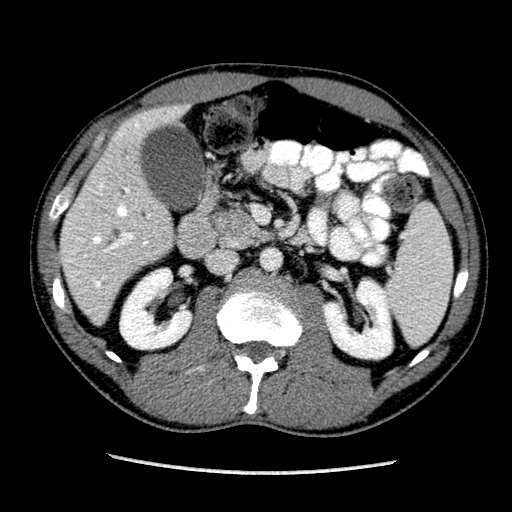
Axial slice of a CT, soft-tissue window.
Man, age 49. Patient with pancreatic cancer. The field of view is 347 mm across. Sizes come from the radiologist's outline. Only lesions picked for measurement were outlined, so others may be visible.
A mass in the pancreas is seen (2.8 × 1.9 cm).